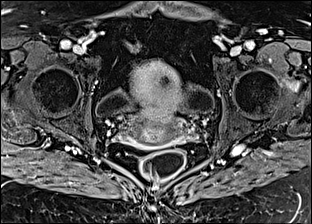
Post-contrast fat-suppressed T1-weighted MRI, axial slice.
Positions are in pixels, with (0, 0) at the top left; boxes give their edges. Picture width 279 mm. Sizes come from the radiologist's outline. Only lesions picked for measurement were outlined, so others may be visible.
The picture shows the uterus, 58 mm in long axis; box (left=130, top=60, right=182, bottom=121).